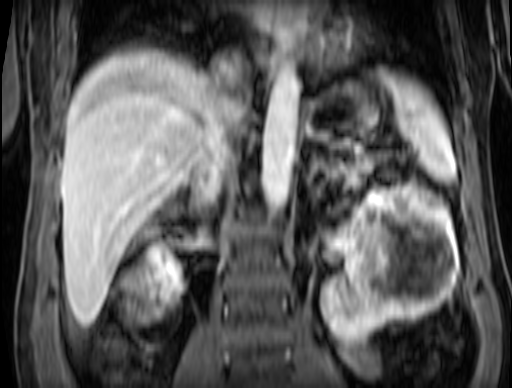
Post-contrast fat-suppressed T1-weighted MRI, coronal reformat.
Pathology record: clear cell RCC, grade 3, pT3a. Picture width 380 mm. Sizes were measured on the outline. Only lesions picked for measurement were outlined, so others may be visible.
- Tumor in the left kidney: 10.2 × 8.4 cm